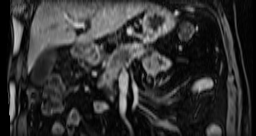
Coronal reformat of a post-contrast fat-suppressed T1-weighted MRI.
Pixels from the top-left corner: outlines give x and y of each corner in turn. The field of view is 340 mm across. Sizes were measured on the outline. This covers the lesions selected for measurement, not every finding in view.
[{"finding": "pancreatic head mass", "details": "43 × 24 mm", "outline": "<outline>114 49 133 49 133 55 118 67 107 67</outline>"}]
Pathology of the pancreatic head mass: pancreatic ductal adenocarcinoma.